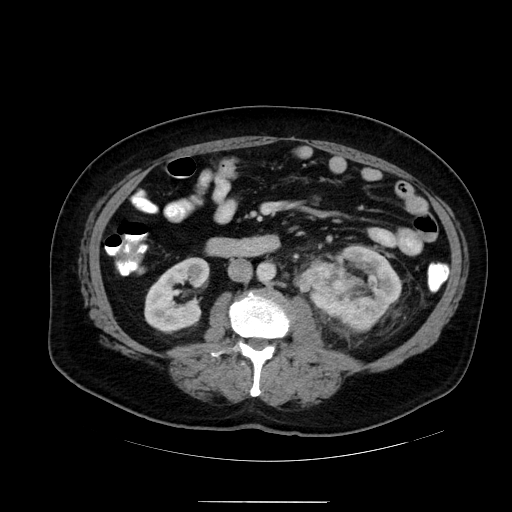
Picture 1: Axial slice of a contrast-enhanced CT, soft-tissue window (W 350, L 50).
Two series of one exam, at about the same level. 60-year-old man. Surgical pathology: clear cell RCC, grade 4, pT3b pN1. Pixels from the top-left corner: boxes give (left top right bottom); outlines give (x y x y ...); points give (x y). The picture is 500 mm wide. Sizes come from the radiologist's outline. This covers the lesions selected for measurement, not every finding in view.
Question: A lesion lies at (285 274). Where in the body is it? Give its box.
Answer: Edge of the para-aortic lymph node, 8 mm in short axis; box (282 271 289 279).
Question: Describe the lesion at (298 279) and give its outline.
Answer: Edge of the venous tumor thrombus, 40 × 18 mm; outline (320 256 322 263 312 277 307 291 303 293 296 288 292 281 315 257).
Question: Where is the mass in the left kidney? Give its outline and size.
Answer: Outline (325 262 338 265 362 279 368 290 380 296 386 303 385 311 366 330 360 331 313 303 309 290 315 275), 78 × 52 mm, about 90 HU.
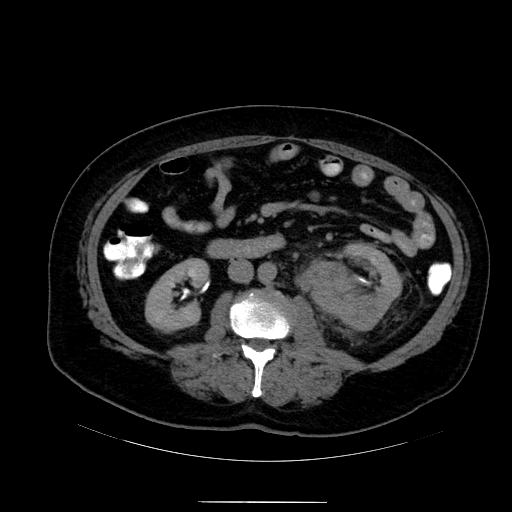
Picture 2: Axial slice of a contrast-enhanced CT (delayed phase), soft-tissue window (W 400, L 90).
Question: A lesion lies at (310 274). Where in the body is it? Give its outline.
Answer: Edge of the venous tumor thrombus, 40 × 18 mm; outline (316 260 327 260 326 264 314 277 308 290 302 290 296 287 295 279 298 273 303 269 309 267).
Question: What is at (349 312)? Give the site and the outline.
Answer: Mass in the left kidney, 82 × 54 mm, mean 65 HU; outline (332 260 342 262 355 283 367 294 379 287 392 289 391 302 372 328 359 330 350 327 313 301 310 295 311 288).
Mean attenuation of the mass in the left kidney: 90 HU on picture 1 and 65 HU on picture 2 (delayed phase).